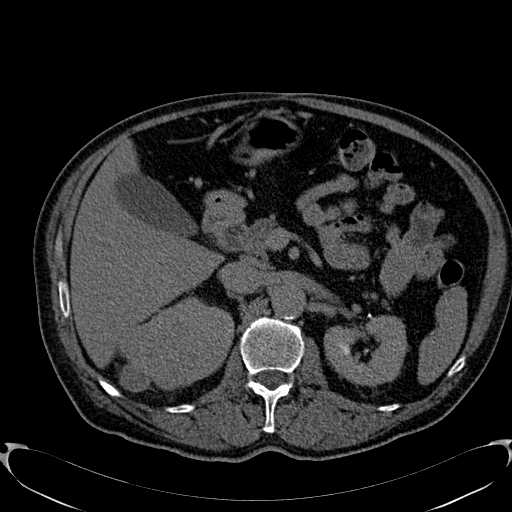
Picture 1: Delayed-phase CT, axial slice, soft-tissue window, mean of 3 thin slices.
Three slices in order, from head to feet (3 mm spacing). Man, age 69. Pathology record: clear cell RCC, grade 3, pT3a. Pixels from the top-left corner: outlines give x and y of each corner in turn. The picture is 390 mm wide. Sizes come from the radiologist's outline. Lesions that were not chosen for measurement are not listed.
A mass in the right kidney is seen (7.0 × 5.5 cm); <outline>168 308 175 310 182 318 185 362 180 382 168 389 152 379 146 388 139 390 127 389 122 384 120 376 129 360 120 352 121 338 127 332 141 327 159 311</outline>. Tumor in the right kidney: 5.5 cm in long axis; <outline>204 308 219 310 228 315 231 322 230 345 214 372 194 377 188 369 186 320</outline>.
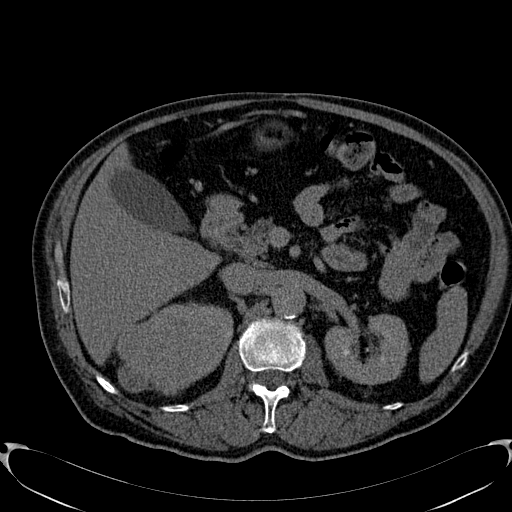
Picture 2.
A mass in the right kidney is seen (7.3 × 5.9 cm); <outline>171 306 184 316 187 348 186 373 179 390 168 393 155 384 139 391 127 390 119 381 119 371 124 361 117 349 119 337 128 328 149 319 163 308</outline>. A tumor in the right kidney is seen (4.9 × 3.0 cm); <outline>207 309 224 316 227 322 228 334 224 350 216 364 202 372 194 369 192 363 189 322 196 310</outline>.
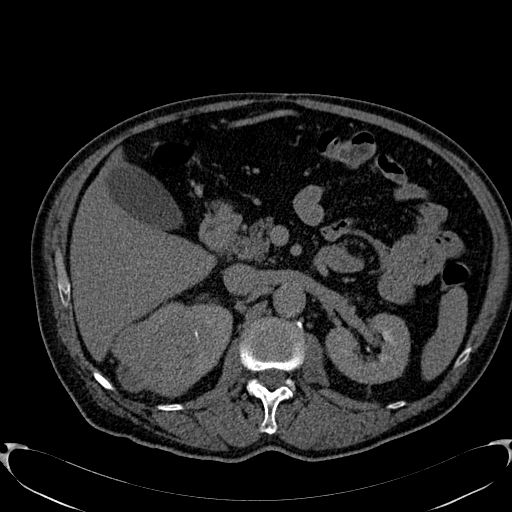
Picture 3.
The picture shows a mass in the right kidney, 7.7 × 6.5 cm; <outline>177 304 184 307 191 317 194 348 193 373 185 391 177 396 165 396 154 388 134 391 124 387 118 377 119 361 114 347 118 336 127 328 145 321 165 305</outline>. The picture shows the edge of the tumor in the right kidney, 4.3 × 2.3 cm; <outline>204 310 218 313 224 326 221 350 209 365 202 365 198 362 196 350 194 320 197 312</outline>.